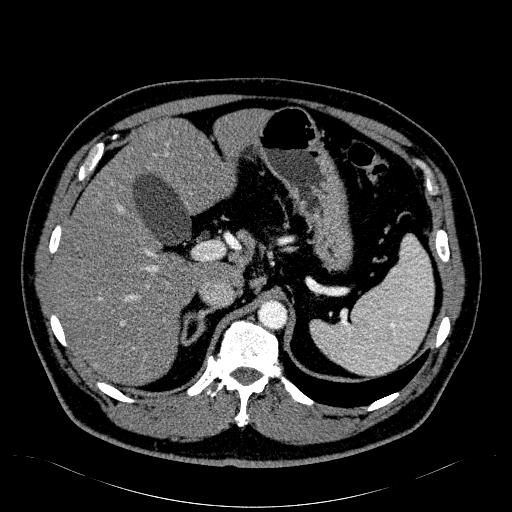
Contrast-enhanced CT, axial slice, soft-tissue window (W 300, L 70).
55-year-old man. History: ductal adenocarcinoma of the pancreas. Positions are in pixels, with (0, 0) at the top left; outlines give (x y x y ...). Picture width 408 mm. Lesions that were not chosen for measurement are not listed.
- Lymph node: 20 mm in short axis, about 70 HU; outline (245 229 250 232 253 239 254 256 250 265 240 266 229 260 229 254 231 251 235 251 243 255 246 253 246 246 240 240 238 235 239 230)